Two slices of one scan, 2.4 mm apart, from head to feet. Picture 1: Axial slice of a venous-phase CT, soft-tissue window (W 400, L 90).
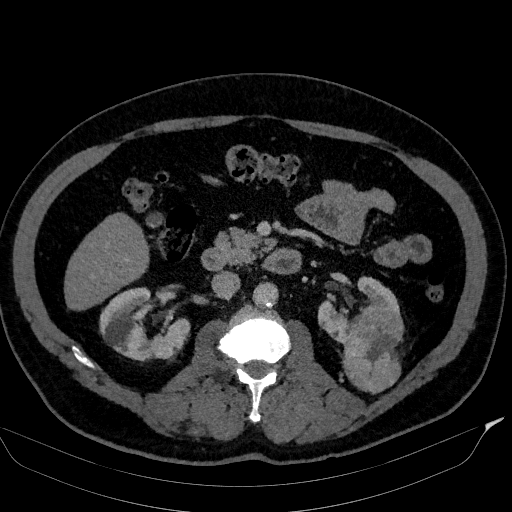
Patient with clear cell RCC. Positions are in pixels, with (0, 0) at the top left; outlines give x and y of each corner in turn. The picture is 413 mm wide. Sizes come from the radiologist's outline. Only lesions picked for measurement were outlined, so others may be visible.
[{"finding": "mass in the left kidney", "details": "7.4 × 4.8 cm", "outline": "<outline>377 301 388 302 397 307 402 321 402 334 395 349 400 372 386 388 367 391 356 387 346 374 343 357 344 337 349 323 367 304</outline>"}]
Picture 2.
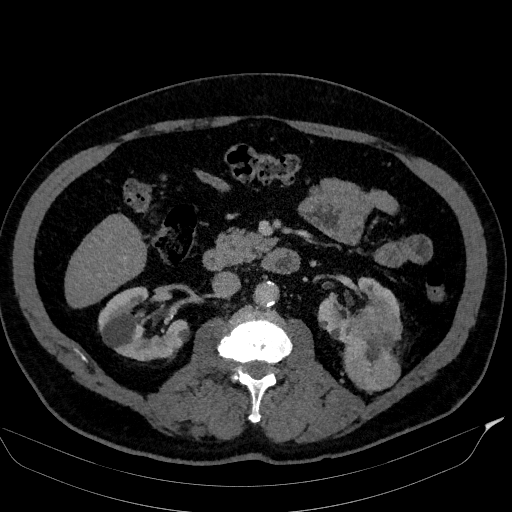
[{"finding": "mass in the left kidney", "details": "7.5 × 4.5 cm", "outline": "<outline>384 300 397 306 400 315 400 336 391 351 399 364 399 375 390 387 370 391 359 387 349 379 344 365 344 346 353 318 368 303</outline>"}]